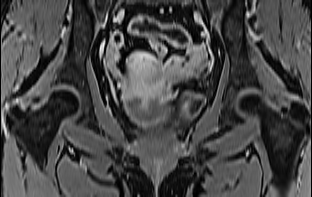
Post-contrast fat-suppressed T1-weighted MRI, coronal reformat.
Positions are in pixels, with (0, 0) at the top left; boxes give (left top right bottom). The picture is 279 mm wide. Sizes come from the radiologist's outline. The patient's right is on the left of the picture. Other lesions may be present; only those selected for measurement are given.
[{"finding": "tumor-bearing uterus", "details": "46 mm in long axis", "box": "(126 51 169 100)"}]
Pathology of the tumor in the uterus: endometrioid adenocarcinoma of the endometrium.